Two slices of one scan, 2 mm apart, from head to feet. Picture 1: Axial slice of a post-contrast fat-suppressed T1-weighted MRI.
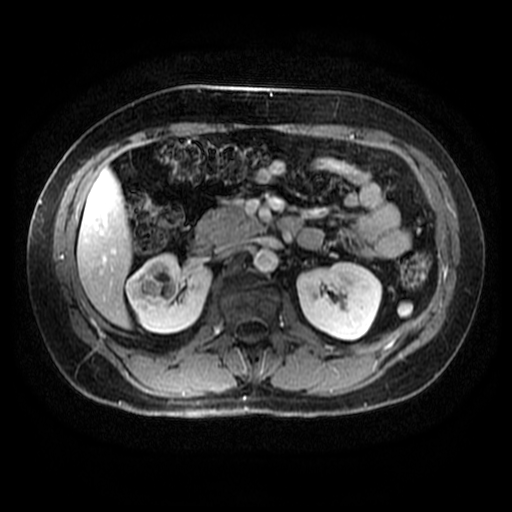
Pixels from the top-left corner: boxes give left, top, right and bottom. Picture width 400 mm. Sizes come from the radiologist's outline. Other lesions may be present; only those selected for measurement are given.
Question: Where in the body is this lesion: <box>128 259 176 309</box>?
Answer: Mass in the right kidney, 42 mm in long axis.
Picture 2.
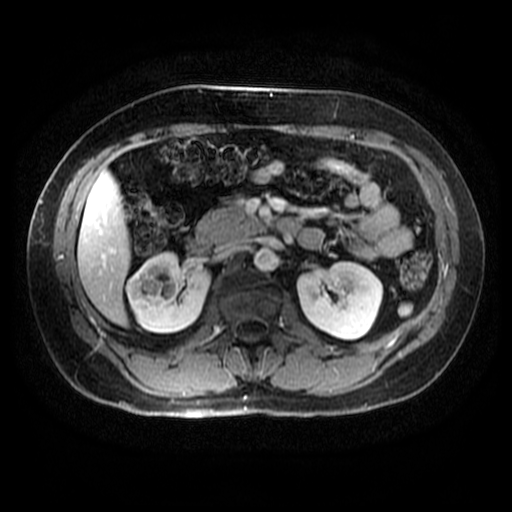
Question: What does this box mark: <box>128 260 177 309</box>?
Answer: Mass in the right kidney, 41 mm in long axis.
Pathology of the mass in the right kidney: clear cell renal cell carcinoma.